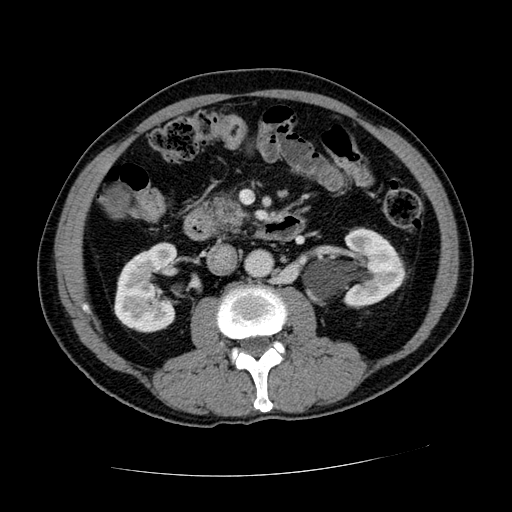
Picture 1: CT, axial slice, soft-tissue window.
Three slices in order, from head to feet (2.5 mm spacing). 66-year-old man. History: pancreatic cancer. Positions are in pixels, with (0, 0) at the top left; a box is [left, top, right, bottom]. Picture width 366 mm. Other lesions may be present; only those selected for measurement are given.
Outlined region in the pancreas: 29 × 25 mm; box [206, 195, 243, 229].
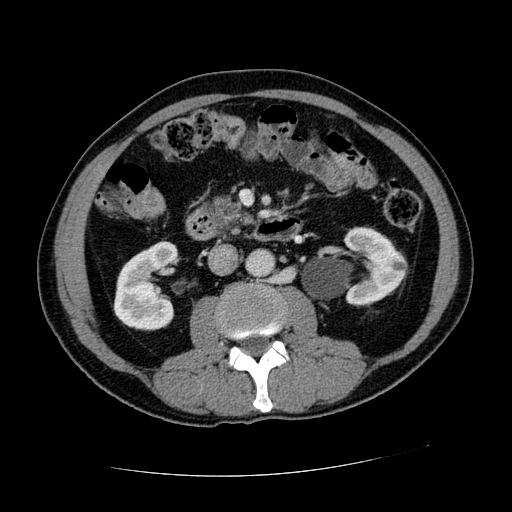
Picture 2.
The picture shows the edge of the outlined region in the pancreas, 25 × 22 mm; box [210, 196, 242, 225].
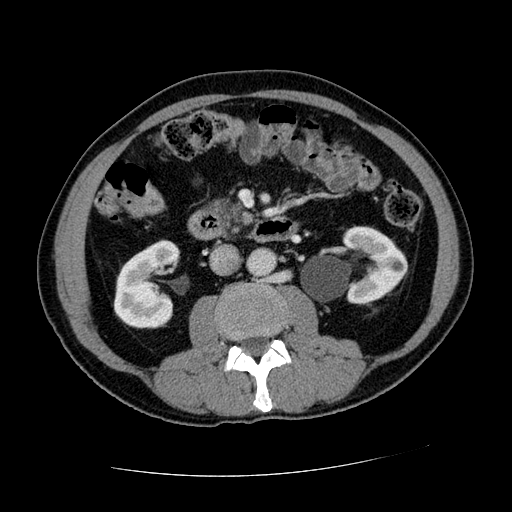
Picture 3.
The edge of the outlined region in the pancreas is seen (21 mm in long axis); box [214, 197, 241, 221].